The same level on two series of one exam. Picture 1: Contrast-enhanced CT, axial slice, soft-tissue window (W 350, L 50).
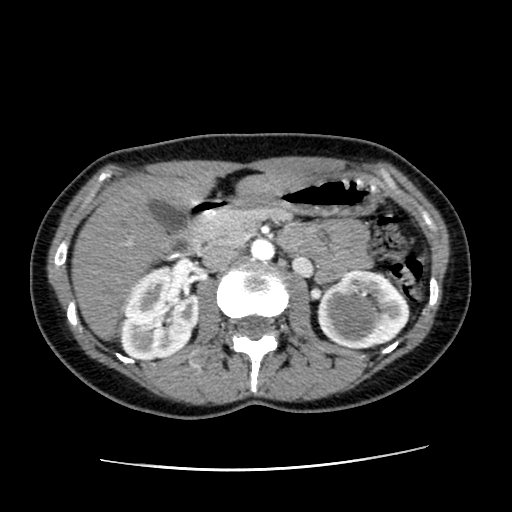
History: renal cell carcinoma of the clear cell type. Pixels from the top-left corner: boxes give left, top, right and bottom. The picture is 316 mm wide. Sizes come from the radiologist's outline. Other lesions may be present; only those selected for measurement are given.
FINDINGS: A mass in the left kidney is seen (3.4 × 2.7 cm, about 45 HU); <box>326 291 376 339</box>.
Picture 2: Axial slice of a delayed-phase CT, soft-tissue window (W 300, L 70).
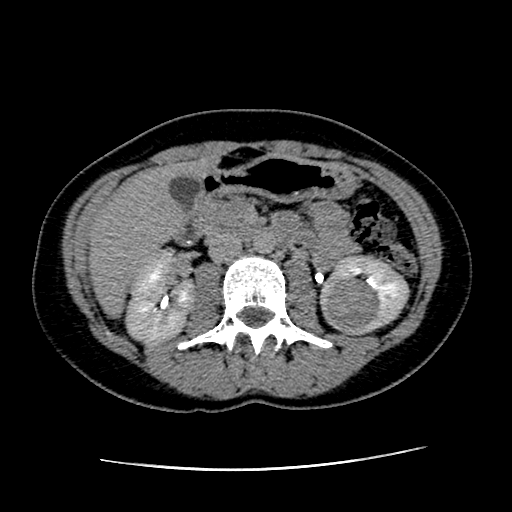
FINDINGS: A mass in the left kidney is seen (3.5 × 3.3 cm, mean 70 HU); <box>324 278 380 330</box>.
Mean attenuation of the mass in the left kidney: 45 HU on picture 1 and 70 HU on picture 2 (delayed phase).